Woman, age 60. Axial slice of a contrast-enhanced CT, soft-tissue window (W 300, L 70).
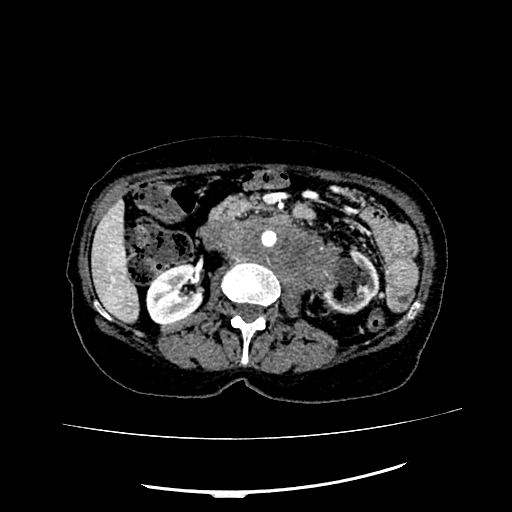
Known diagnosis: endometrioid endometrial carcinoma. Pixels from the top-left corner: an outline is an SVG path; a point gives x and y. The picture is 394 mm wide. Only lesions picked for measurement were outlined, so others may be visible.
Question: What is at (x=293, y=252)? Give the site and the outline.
Answer: Mass in the retroperitoneum, 88 × 46 mm, averaging 70 HU; outline M252 215L264 219L288 216L293 219L299 233L312 234L323 246L336 247L333 277L324 285H308L301 290L284 287L273 267L256 261H239L228 248V232L232 225Z.